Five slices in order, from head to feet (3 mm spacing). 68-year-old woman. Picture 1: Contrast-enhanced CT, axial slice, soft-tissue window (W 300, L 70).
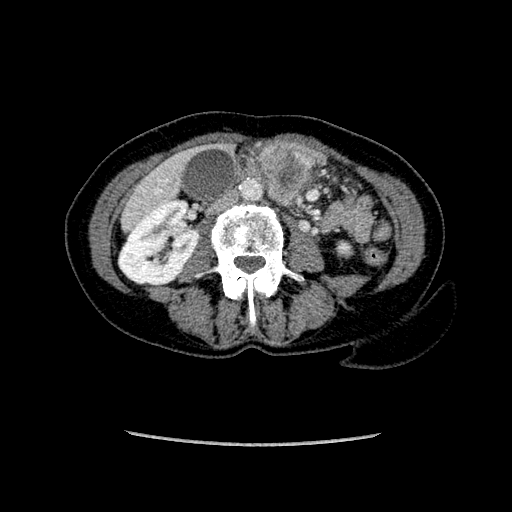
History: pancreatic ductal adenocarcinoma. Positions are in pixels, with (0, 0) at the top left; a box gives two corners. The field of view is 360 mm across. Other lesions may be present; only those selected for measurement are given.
The picture shows a tumor in the pancreas, 42 mm in long axis; box x1=262 y1=143 x2=315 y2=199.
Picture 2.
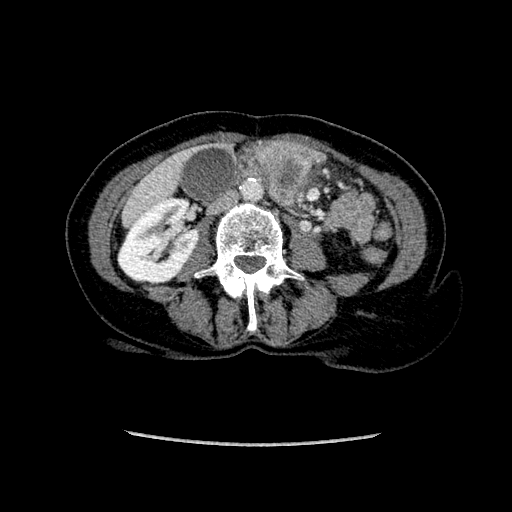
Tumor in the pancreas: 41 mm in long axis; box x1=263 y1=145 x2=311 y2=199.
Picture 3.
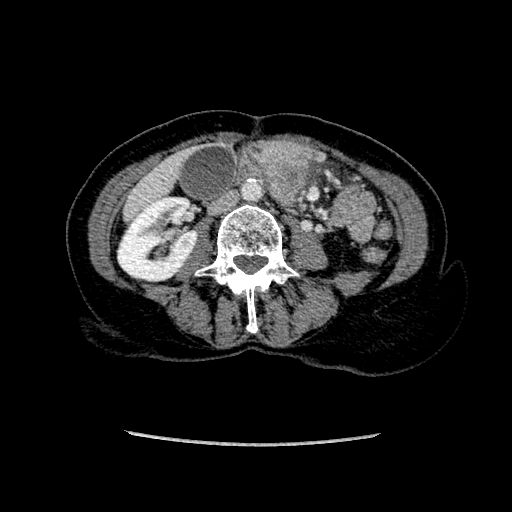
The picture shows a tumor in the pancreas, 31 × 31 mm; box x1=265 y1=150 x2=307 y2=191.
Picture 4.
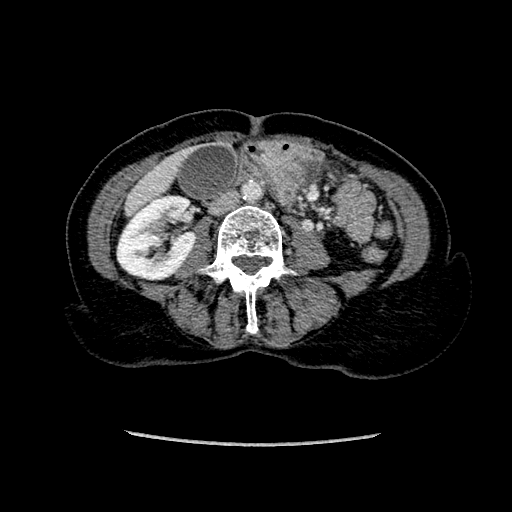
The picture shows the edge of the tumor in the pancreas, 22 × 20 mm; box x1=274 y1=160 x2=303 y2=187.
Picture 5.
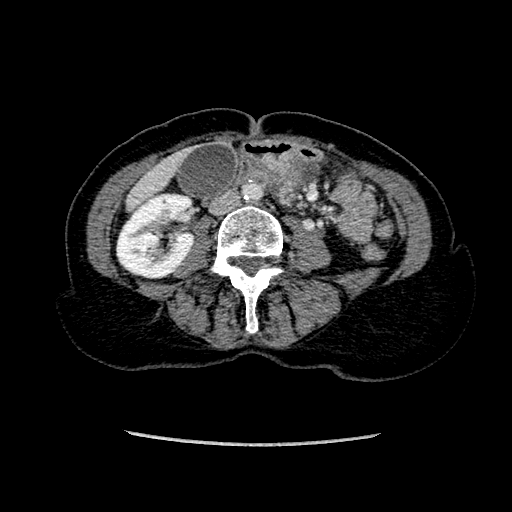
The edge of the tumor in the pancreas is seen (12 × 11 mm); box x1=285 y1=167 x2=300 y2=182.